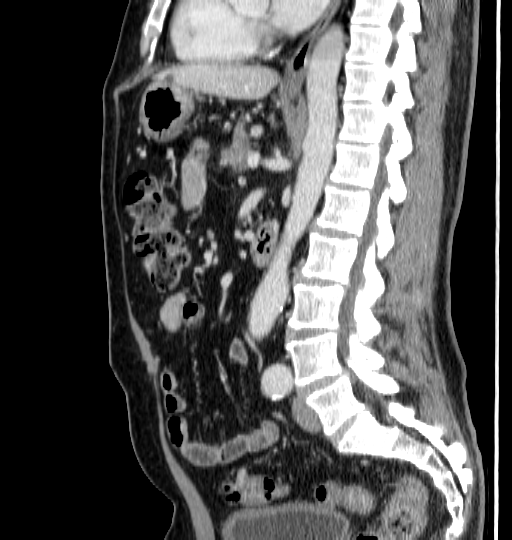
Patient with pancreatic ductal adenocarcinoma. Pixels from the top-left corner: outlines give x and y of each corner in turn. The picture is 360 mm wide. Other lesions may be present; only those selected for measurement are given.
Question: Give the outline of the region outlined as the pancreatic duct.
Answer: <outline>238 134 246 134 250 148 248 151 249 155 247 157 246 162 247 166 244 167 234 167 232 166 225 158 222 152 224 148 228 147 231 144 231 140 234 138</outline>.
Sagittal reformat of a contrast-enhanced CT (venous phase), soft-tissue window.